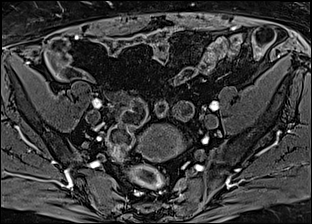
Picture 1: Axial slice of a post-contrast fat-suppressed T1-weighted MRI.
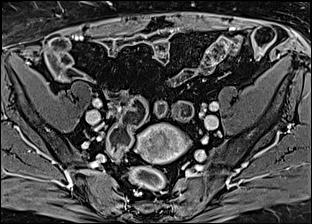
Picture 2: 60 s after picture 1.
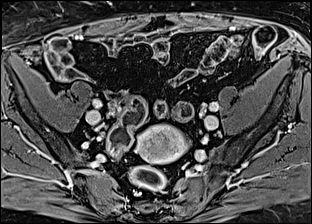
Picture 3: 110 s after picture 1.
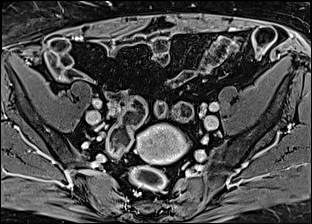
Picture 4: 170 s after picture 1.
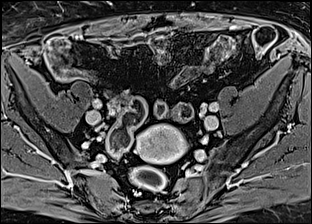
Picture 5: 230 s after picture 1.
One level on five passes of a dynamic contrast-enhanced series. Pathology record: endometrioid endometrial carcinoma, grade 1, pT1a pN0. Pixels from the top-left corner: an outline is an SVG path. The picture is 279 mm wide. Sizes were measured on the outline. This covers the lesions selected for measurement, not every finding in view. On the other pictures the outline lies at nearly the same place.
The tumor-bearing uterus is seen (47 mm in long axis); outline M157 124L171 125L183 133L188 144L187 150L182 157L169 163L148 162L140 157L136 149L137 135Z.
Signal of the tumor-bearing uterus, relative to picture 1: 1.8× on picture 2, 1.9× on picture 3, 1.9× on picture 4 and 2.0× on picture 5.